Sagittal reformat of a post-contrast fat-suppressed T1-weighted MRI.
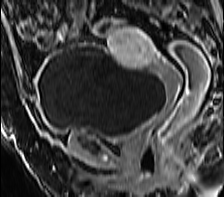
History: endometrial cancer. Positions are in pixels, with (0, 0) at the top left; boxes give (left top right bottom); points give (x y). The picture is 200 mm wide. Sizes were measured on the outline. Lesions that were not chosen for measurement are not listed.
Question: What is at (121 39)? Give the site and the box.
Answer: Uterus (wall and tumor together), 47 mm in long axis; box (107 25 157 68).